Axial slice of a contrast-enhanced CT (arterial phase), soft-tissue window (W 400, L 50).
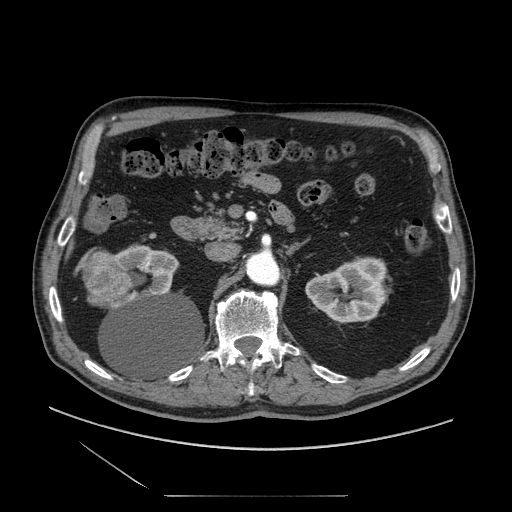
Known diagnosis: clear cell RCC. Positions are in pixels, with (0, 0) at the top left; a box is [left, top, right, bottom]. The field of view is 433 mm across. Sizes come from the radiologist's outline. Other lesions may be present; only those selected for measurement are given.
[{"finding": "right renal mass", "details": "4.8 cm in long axis", "box": "[82, 250, 131, 306]"}]